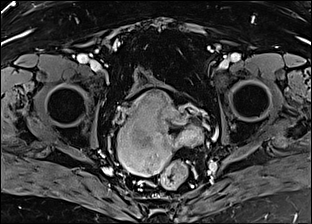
Picture 1: Axial slice of a post-contrast fat-suppressed T1-weighted MRI.
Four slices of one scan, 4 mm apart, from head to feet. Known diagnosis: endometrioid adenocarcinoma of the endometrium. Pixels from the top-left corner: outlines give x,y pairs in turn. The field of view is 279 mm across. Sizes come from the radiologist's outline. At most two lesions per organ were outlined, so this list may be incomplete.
[{"finding": "uterus (wall and tumor together)", "details": "80 mm in long axis", "outline": "(154,89,166,93,170,100,163,127,170,156,157,174,140,176,127,171,121,163,117,151,117,138,135,99)"}]
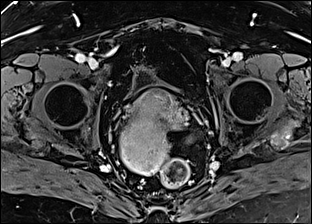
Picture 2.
[{"finding": "uterus (wall and tumor together)", "details": "79 mm in long axis", "outline": "(159,88,169,93,173,102,173,113,166,125,166,141,169,148,157,173,145,175,132,171,123,163,119,135,137,96,150,89)"}]
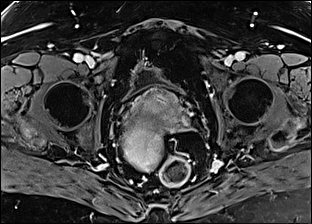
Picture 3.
[{"finding": "uterus (wall and tumor together)", "details": "76 × 39 mm", "outline": "(159,88,172,93,175,97,176,114,164,133,163,152,157,165,152,170,145,171,137,169,126,160,121,136,141,97,149,90)"}]
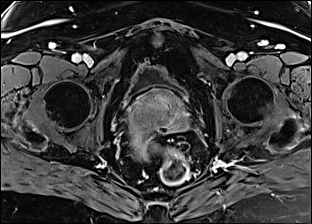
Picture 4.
[{"finding": "uterus (wall and tumor together)", "details": "68 × 38 mm", "outline": "(154,89,172,92,179,104,175,119,152,132,146,144,146,161,134,158,131,154,129,118,137,99)"}]